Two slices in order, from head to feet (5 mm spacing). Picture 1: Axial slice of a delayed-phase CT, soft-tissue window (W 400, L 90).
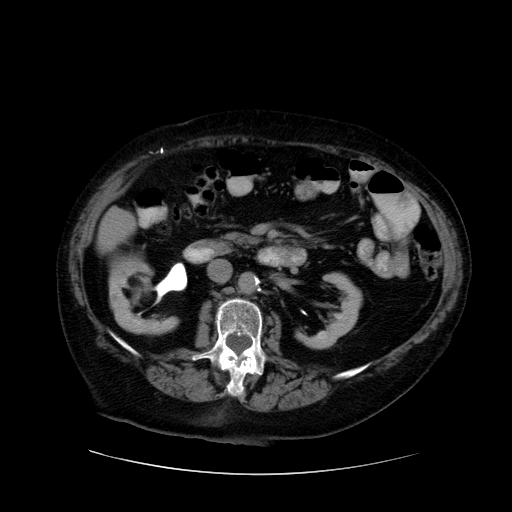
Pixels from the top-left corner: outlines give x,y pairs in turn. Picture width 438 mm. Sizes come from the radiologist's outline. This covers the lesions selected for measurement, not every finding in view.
FINDINGS:
1. Edge of the tumor in the right kidney (part 1 of 2): 31 mm in long axis; outline (129,253,136,254,141,257,141,264,140,268,126,277,116,279,111,277,109,274,108,264,113,256).
2. The picture shows the edge of the tumor in the right kidney (part 2 of 2), 25 × 11 mm; outline (144,277,147,277,150,279,151,285,150,292,148,294,142,293,137,302,133,302,132,300,133,290,141,287).
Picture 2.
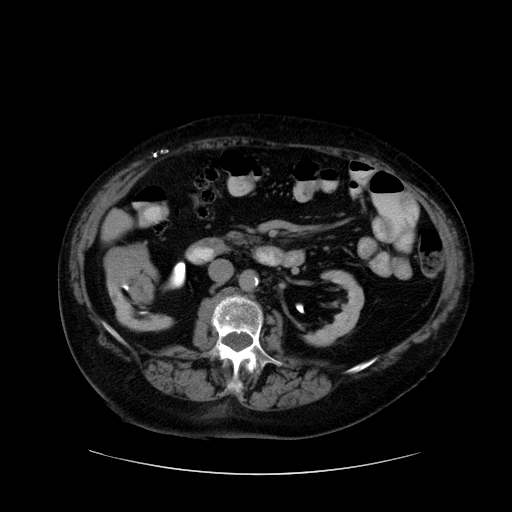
FINDINGS: The picture shows a tumor in the right kidney, 56 × 42 mm, averaging 70 HU; outline (133,244,146,246,155,275,154,291,150,301,138,303,125,284,107,278,104,261,109,249).
IMPRESSION: Tissue diagnosis of the tumor in the right kidney: clear cell renal cell carcinoma.